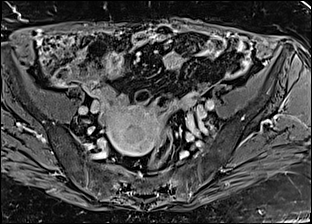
Picture 1: Axial slice of a post-contrast fat-suppressed T1-weighted MRI.
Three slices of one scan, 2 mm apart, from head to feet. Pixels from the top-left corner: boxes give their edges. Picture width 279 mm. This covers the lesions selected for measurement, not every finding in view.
The uterus (wall and tumor together) is seen (5.3 × 4.7 cm); box (left=104, top=105, right=159, bottom=156).
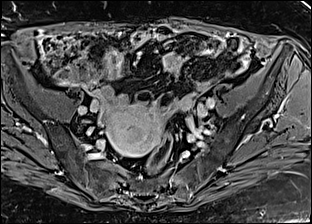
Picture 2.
The uterus (wall and tumor together) is seen (5.4 cm in long axis); box (left=103, top=105, right=161, bottom=156).
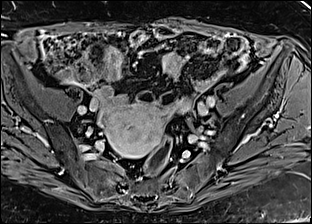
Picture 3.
The picture shows the uterus (wall and tumor together), 5.6 × 4.8 cm; box (left=102, top=104, right=164, bottom=157).
Pathology of the tumor in the uterus: endometrioid endometrial carcinoma.